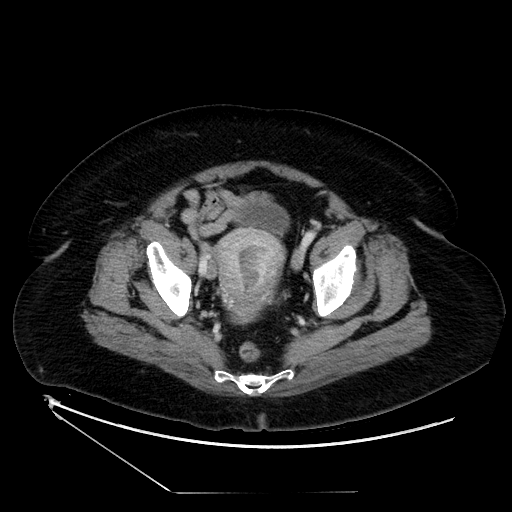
Picture 1: Axial slice of a contrast-enhanced CT, soft-tissue window (W 360, L 60).
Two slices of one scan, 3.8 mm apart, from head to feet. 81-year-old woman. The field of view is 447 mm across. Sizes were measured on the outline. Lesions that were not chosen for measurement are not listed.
FINDINGS: Uterus with the tumor inside it: 85 × 64 mm, about 90 HU.
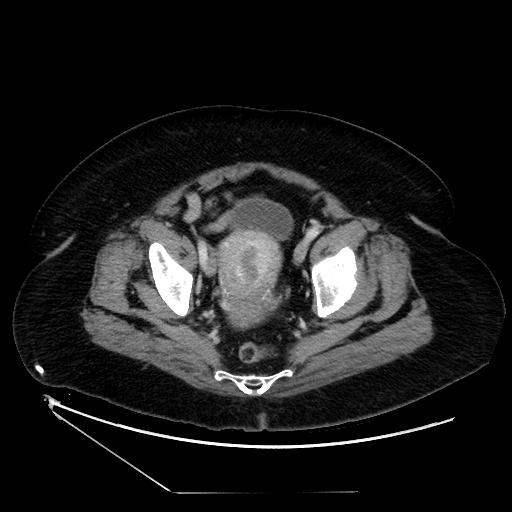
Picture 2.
FINDINGS: Uterus with the tumor inside it: 88 × 57 mm, averaging 90 HU.